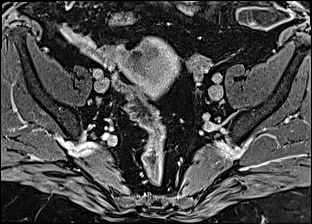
Picture 1: Post-contrast fat-suppressed T1-weighted MRI, axial slice.
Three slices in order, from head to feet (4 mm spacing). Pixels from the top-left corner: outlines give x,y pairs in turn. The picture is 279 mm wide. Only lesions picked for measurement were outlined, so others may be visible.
- Uterus: 62 × 47 mm; outline (152,36,162,39,171,46,179,59,179,71,169,91,154,100,122,74,115,57,119,45,122,44,130,51,144,37)
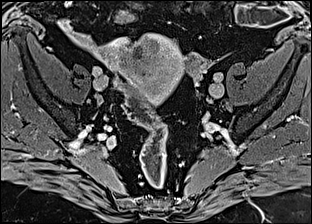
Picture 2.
- Uterus with the tumor inside it: 72 mm in long axis; outline (154,33,176,43,183,59,183,72,172,94,159,107,148,106,128,88,121,74,108,67,107,50,116,39,124,37,134,42,144,34)
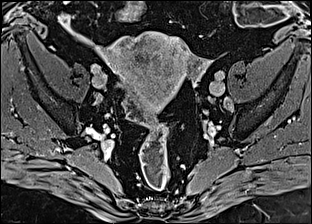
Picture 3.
- Uterus with the tumor inside it: 76 × 66 mm; outline (144,32,159,32,179,39,187,52,188,68,175,96,155,114,142,108,127,93,106,63,108,47,122,37,132,38)
Tissue diagnosis of the tumor in the uterus: endometrioid adenocarcinoma of the endometrium.